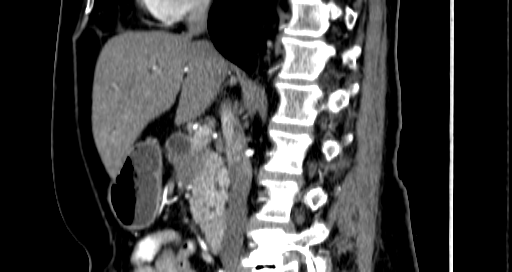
Contrast-enhanced CT (arterial phase), sagittal reformat, soft-tissue window (W 300, L 70).
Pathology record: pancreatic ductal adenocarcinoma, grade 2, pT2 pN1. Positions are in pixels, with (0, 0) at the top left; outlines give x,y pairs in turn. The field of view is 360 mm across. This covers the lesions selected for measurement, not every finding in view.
A tumor in the head of the pancreas is seen (32 × 23 mm, about 60 HU); outline (195,149,199,149,202,151,199,157,201,161,211,169,205,174,203,179,187,179,186,178,187,174,181,173,175,169,169,155,175,153,188,153).